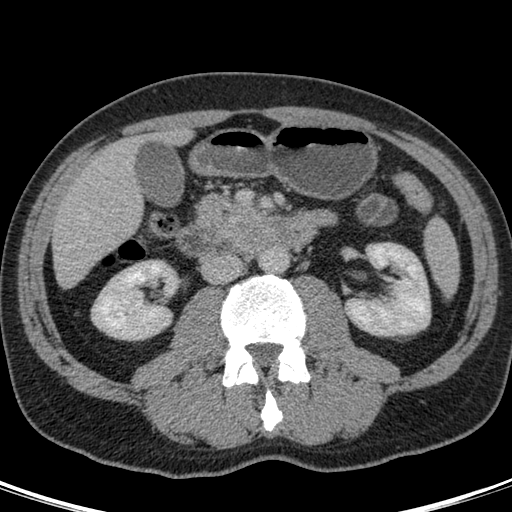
Contrast-enhanced CT (venous phase), axial slice, soft-tissue window, mean of 5 thin slices.
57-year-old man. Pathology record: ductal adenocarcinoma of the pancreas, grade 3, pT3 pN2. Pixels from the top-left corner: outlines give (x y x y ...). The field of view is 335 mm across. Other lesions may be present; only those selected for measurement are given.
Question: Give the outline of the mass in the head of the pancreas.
Answer: Outline (216 194 252 207 273 223 274 240 260 254 243 257 200 225 196 216 197 202 206 195), 57 mm in long axis.